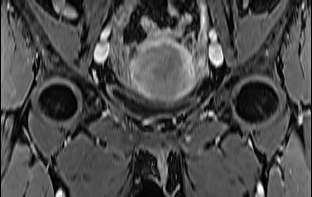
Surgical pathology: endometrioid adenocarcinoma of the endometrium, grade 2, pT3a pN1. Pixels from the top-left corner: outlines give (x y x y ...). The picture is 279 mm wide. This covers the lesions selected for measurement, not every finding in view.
FINDINGS: The picture shows the uterus with the tumor inside it, 65 mm in long axis; outline (174 38 186 47 195 61 192 66 195 75 199 79 189 93 179 99 179 102 151 100 137 91 129 79 128 65 145 40).
Post-contrast fat-suppressed T1-weighted MRI, coronal reformat.